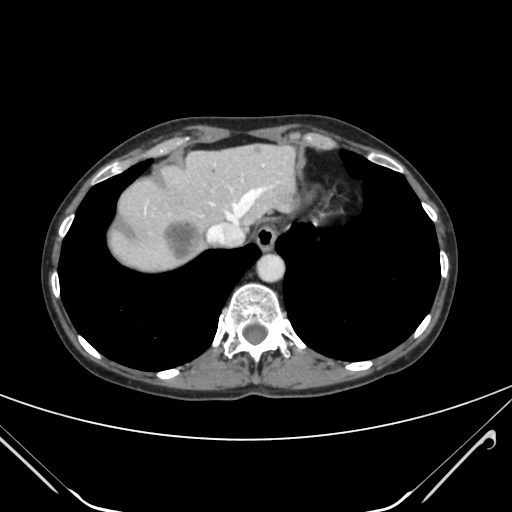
Picture 1: Contrast-enhanced CT, axial slice, soft-tissue window.
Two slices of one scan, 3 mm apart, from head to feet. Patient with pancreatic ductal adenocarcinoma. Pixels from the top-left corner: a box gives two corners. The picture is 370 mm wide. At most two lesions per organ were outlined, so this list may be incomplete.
Hepatic mass: 30 × 28 mm; box x1=163 y1=220 x2=201 y2=259.
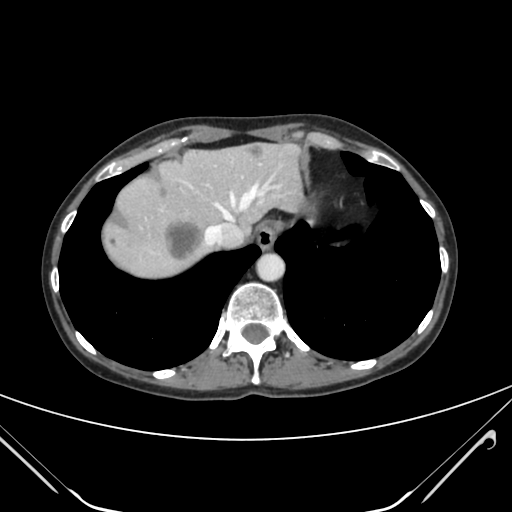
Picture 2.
A hepatic mass is seen (32 × 28 mm); box x1=164 y1=219 x2=202 y2=259.